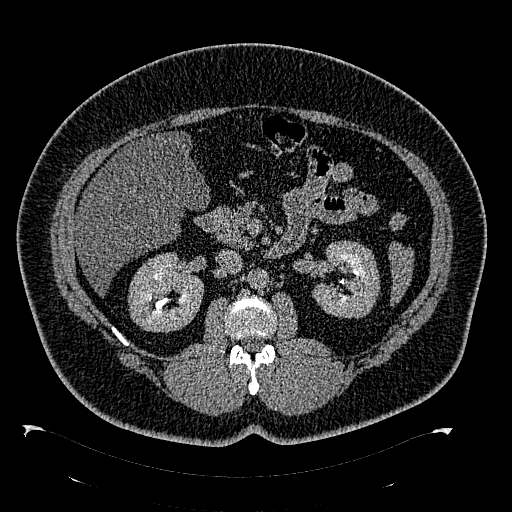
Picture 1: Contrast-enhanced CT (delayed phase), axial slice, soft-tissue window (W 350, L 50).
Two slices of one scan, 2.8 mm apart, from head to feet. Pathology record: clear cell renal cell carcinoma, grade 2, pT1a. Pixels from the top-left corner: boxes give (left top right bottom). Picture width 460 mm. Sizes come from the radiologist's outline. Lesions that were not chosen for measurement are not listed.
The picture shows the outer part of the left renal mass, 14 × 12 mm; box (339 260 353 272).
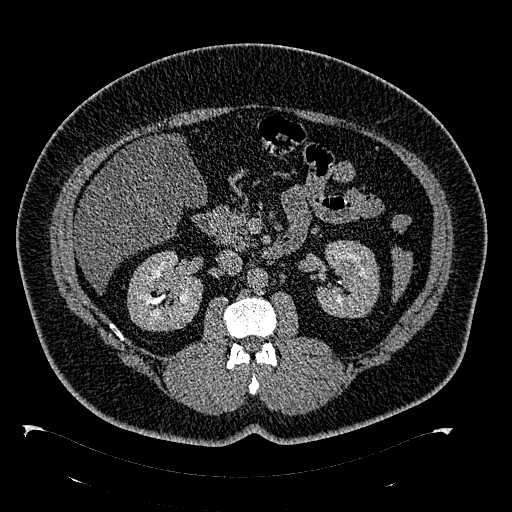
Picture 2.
The picture shows a left renal mass, 21 mm in long axis, mean 55 HU; box (335 256 357 277).